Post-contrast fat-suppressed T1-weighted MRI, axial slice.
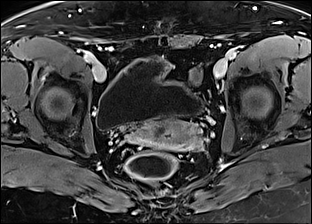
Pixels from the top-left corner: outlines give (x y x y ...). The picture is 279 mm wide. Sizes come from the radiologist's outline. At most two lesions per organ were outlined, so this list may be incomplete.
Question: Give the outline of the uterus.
Answer: Outline (171 118 190 125 196 139 193 144 179 146 140 139 135 134 138 127 146 123), 55 × 25 mm.